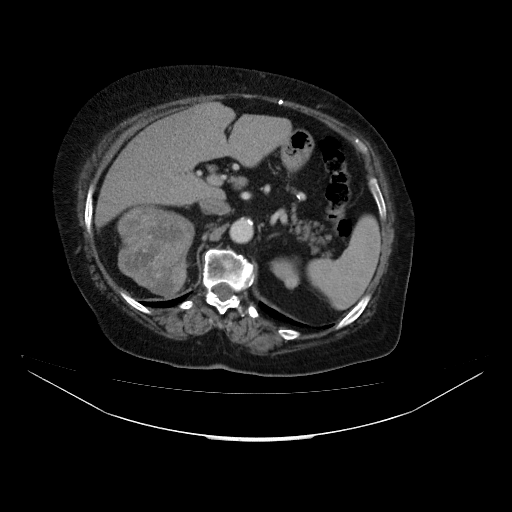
Contrast-enhanced CT, axial slice, soft-tissue window (W 400, L 50).
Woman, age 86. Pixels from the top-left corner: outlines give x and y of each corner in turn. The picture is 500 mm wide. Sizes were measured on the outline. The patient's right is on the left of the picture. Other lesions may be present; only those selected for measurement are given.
- Region outlined for the tumor in the right kidney: 9.3 cm in long axis, averaging 35 HU; <outline>154 206 178 215 191 223 193 237 186 255 186 275 177 291 169 294 152 291 123 273 118 267 118 258 124 243 118 231 118 224 130 209</outline>
- Edge of the venous tumor thrombus: 2.2 × 1.3 cm; <outline>206 198 212 199 219 204 219 211 215 213 209 212 199 205 199 201</outline>
Pathology of the tumor in the right kidney: clear cell RCC.